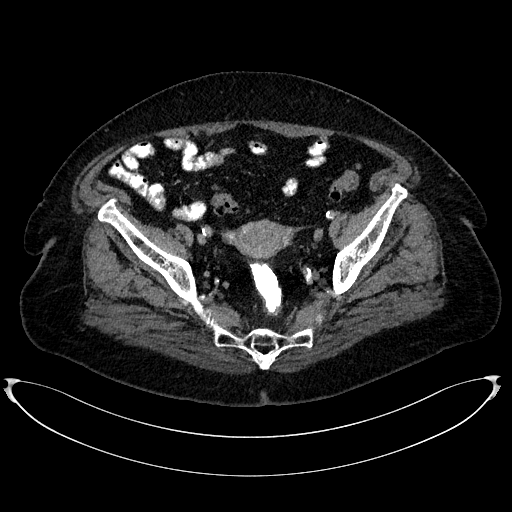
Picture 1: Axial slice of a contrast-enhanced CT (venous phase), soft-tissue window (W 360, L 60).
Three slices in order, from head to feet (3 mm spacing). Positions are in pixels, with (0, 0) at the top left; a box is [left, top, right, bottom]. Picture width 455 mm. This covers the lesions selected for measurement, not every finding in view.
[{"finding": "uterus with the tumor inside it", "details": "47 × 34 mm, averaging 65 HU", "box": "[236, 220, 287, 258]"}]
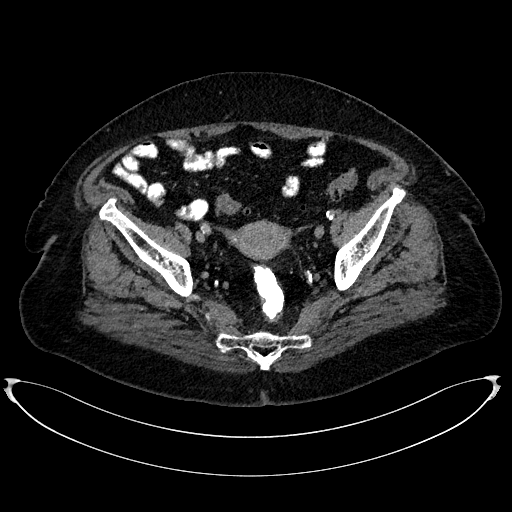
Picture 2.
[{"finding": "uterus with the tumor inside it", "details": "46 × 35 mm, about 65 HU", "box": "[237, 221, 287, 260]"}]
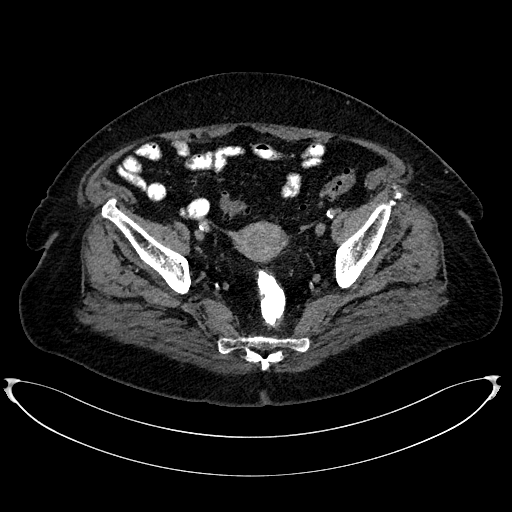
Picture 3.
[{"finding": "uterus with the tumor inside it", "details": "44 × 35 mm, about 65 HU", "box": "[238, 222, 286, 261]"}]
Tissue diagnosis of the tumor in the uterus: endometrioid endometrial carcinoma.